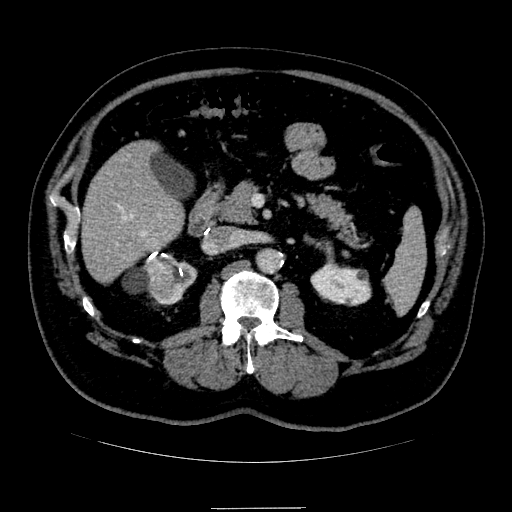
Contrast-enhanced CT, axial slice, soft-tissue window (W 300, L 70).
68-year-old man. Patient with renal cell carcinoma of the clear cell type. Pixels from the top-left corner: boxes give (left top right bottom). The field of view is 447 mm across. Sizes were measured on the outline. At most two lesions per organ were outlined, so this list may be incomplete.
The picture shows a mass in the right kidney, 2.6 × 2.4 cm, averaging 10 HU; box (121 267 148 294). The region outlined for the mass in the right kidney is seen; box (148 261 173 297).